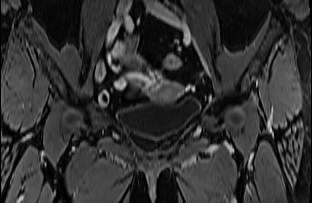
Post-contrast fat-suppressed T1-weighted MRI, coronal reformat.
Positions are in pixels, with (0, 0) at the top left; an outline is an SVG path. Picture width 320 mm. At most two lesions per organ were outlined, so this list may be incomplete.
[{"finding": "pelvic lymph node", "details": "13 mm in short axis", "outline": "M101 90H105L109 94L107 106L102 108L98 102L97 96Z"}, {"finding": "edge of the uterus", "details": "98 × 34 mm", "outline": "M116 41H119L162 74L167 81L194 86L195 90L183 91L174 102L168 104H151L147 102L149 100L147 95L140 90L161 88L153 81H145L141 85H130L129 80L110 67L107 55L112 51Z"}]